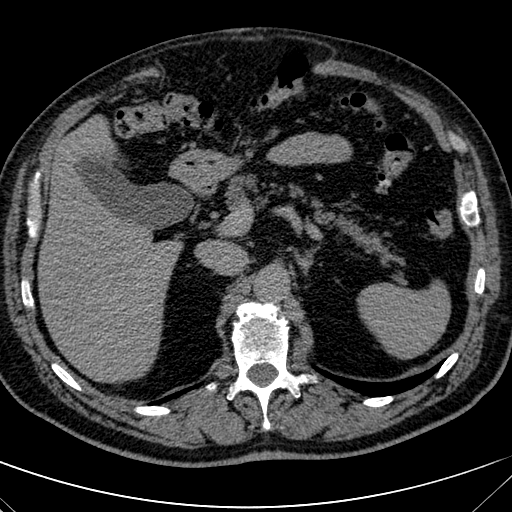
Picture 1: Axial slice of a contrast-enhanced CT (delayed phase), soft-tissue window (W 360, L 60).
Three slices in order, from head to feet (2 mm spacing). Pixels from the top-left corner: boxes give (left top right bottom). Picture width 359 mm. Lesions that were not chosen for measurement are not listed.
Selected for measurement: Left adrenal lesion: 10 × 6 mm; box (297 258 309 266).
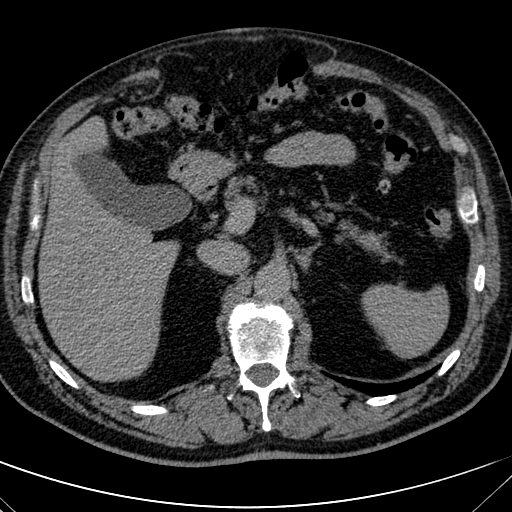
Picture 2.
Left adrenal lesion: 11 × 8 mm; box (296 254 310 266).
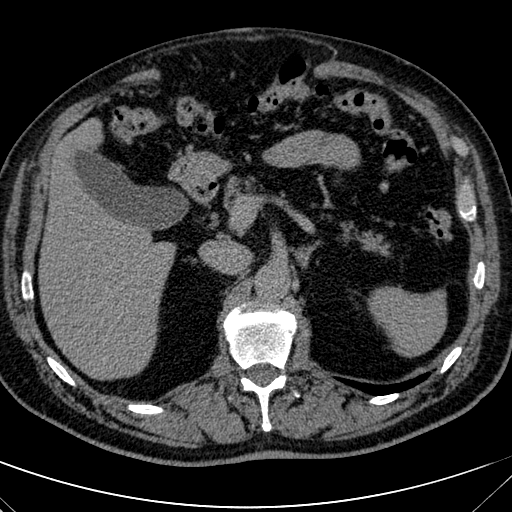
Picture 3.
Left adrenal lesion: 12 × 10 mm; box (295 248 309 264).